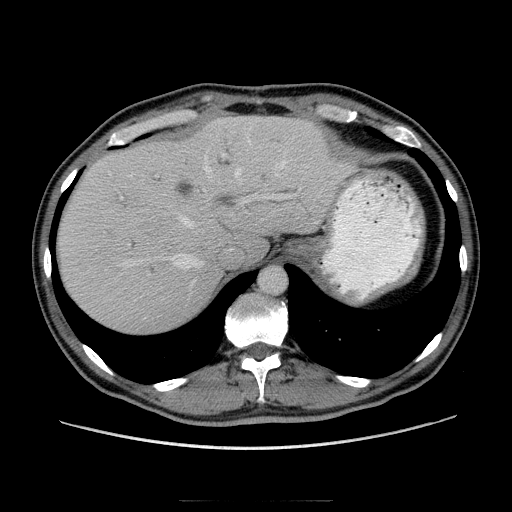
Picture 1: Axial slice of a contrast-enhanced CT, soft-tissue window (W 360, L 60).
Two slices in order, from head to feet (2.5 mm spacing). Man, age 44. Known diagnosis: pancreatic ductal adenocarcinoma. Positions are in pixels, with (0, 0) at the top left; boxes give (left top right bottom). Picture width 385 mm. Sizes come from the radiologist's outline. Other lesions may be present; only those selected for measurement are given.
FINDINGS: A hepatic lesion is seen (14 × 11 mm); box (175 180 193 194).
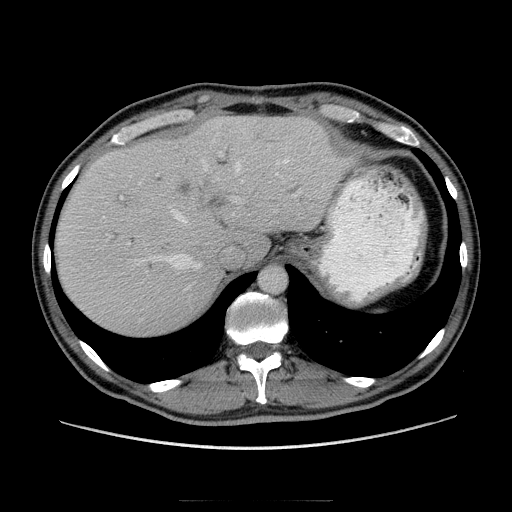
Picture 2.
FINDINGS: Hepatic lesion: 12 × 9 mm; box (177 181 190 193).